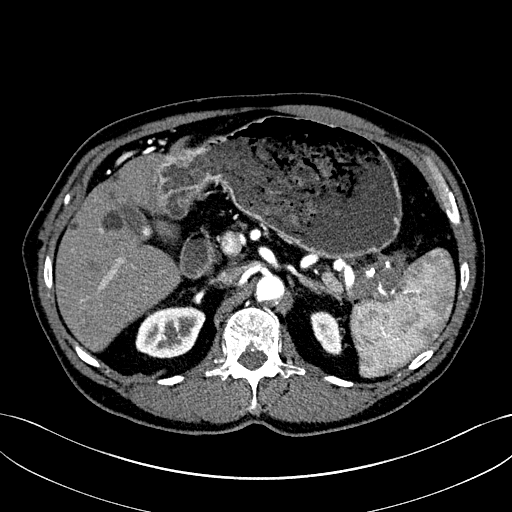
Picture 1: Axial slice of an arterial-phase CT, soft-tissue window (W 300, L 70).
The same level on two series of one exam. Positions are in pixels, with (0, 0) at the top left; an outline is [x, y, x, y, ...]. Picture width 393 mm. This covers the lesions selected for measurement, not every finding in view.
FINDINGS: A tumor in the tail of the pancreas is seen (57 × 30 mm, mean 75 HU); outline [396, 248, 406, 252, 404, 282, 392, 299, 350, 298, 346, 295, 349, 281, 355, 271, 370, 266].
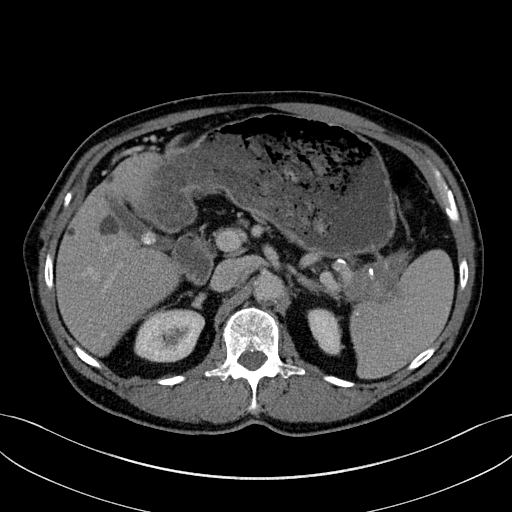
Picture 2: Axial slice of a contrast-enhanced CT (venous phase), soft-tissue window (W 400, L 90).
FINDINGS: A tumor in the tail of the pancreas is seen (60 mm in long axis, mean 65 HU); outline [402, 251, 411, 254, 398, 274, 400, 293, 383, 302, 354, 302, 348, 299, 345, 292, 348, 278, 364, 265].
The tumor in the tail of the pancreas measures 75 HU on picture 1 (arterial phase) and 65 HU on picture 2 (venous phase).
IMPRESSION: The tumor in the tail of the pancreas proved to be ductal adenocarcinoma of the pancreas.